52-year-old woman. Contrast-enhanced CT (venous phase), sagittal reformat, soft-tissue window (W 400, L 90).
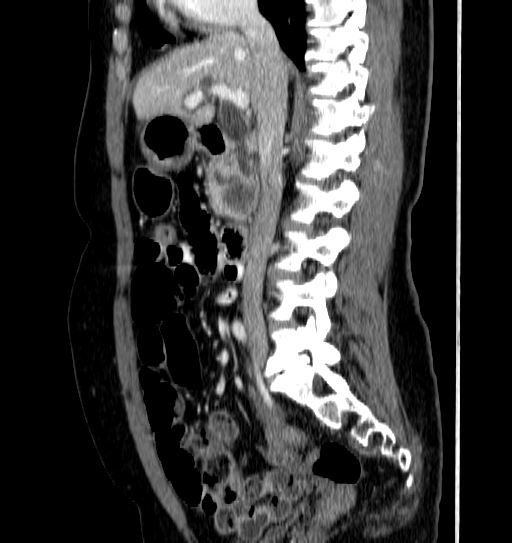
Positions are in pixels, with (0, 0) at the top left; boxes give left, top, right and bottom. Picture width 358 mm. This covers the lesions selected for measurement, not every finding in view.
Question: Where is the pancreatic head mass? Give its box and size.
Answer: <box>217 171 255 213</box>, 3.3 × 2.5 cm, about 45 HU.
Tissue diagnosis of the pancreatic head mass: ductal adenocarcinoma of the pancreas.